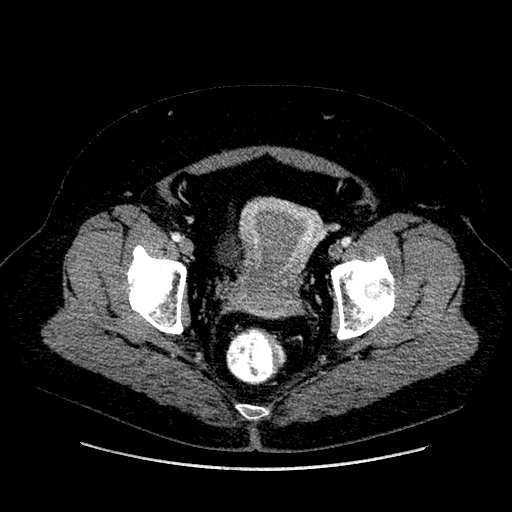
Picture 1: Contrast-enhanced CT, axial slice, soft-tissue window (W 300, L 70).
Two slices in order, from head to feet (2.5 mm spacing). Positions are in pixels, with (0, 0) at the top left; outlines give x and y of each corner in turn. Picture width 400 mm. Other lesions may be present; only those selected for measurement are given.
- Region outlined for the tumor in the uterus: <outline>265 205 276 205 301 215 310 224 309 232 280 274 282 284 298 302 295 311 288 315 242 310 231 302 232 290 256 261 252 217 256 209</outline>
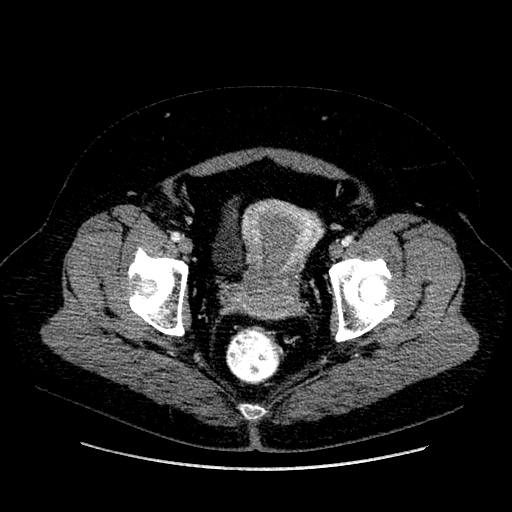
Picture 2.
- Region outlined for the tumor in the uterus: <outline>268 208 295 213 303 217 305 223 304 236 281 273 282 279 294 293 298 305 293 314 281 317 254 315 238 309 235 304 236 292 252 274 257 262 255 218 261 210</outline>
Tissue diagnosis of the tumor in the uterus: endometrioid endometrial carcinoma.